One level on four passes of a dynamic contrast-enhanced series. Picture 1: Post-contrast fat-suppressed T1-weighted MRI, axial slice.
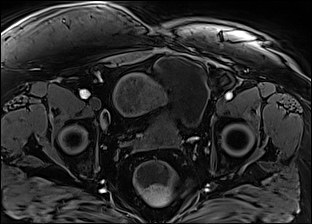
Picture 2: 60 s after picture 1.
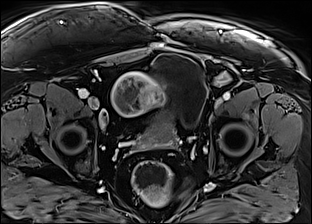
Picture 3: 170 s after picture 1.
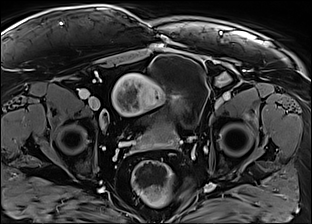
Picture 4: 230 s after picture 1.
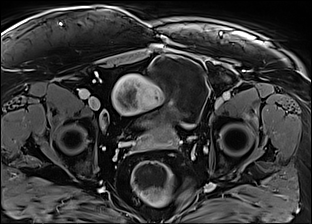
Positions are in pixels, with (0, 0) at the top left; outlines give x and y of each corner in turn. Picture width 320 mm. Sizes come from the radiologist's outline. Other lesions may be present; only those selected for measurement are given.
FINDINGS:
1. The picture shows a pelvic lymph node, 1.2 cm in short axis; <outline>102 109 104 109 108 113 109 122 103 131 99 126 98 121 100 112</outline>.
2. The picture shows the uterus, 9.4 × 5.6 cm; <outline>130 73 140 74 161 86 175 106 170 123 176 132 176 149 144 150 127 155 136 144 148 117 158 107 131 115 118 112 111 97 115 83 121 77</outline>.